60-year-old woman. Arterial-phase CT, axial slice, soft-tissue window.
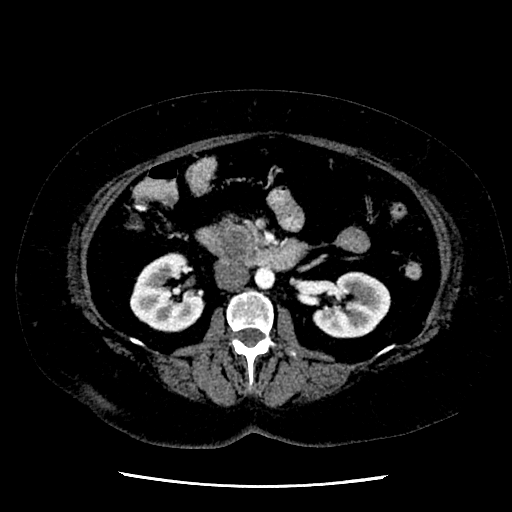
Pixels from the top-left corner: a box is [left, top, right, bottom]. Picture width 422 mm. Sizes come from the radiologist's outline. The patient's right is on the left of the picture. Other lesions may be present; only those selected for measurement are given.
Measured lesion: The picture shows a pancreatic head mass, 39 × 32 mm; box [208, 223, 253, 261].
The pancreatic head mass proved to be ductal adenocarcinoma of the pancreas.